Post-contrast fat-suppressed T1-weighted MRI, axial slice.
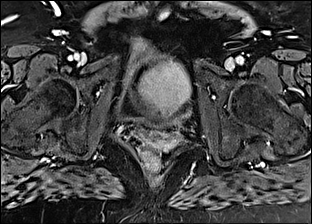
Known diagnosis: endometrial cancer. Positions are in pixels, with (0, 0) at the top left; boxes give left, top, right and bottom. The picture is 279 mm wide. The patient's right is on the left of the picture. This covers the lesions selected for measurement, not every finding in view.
- Uterus (part 1 of 2): 36 × 15 mm; <box>140 130 179 149</box>
- Uterus (part 2 of 2): 51 mm in long axis; <box>138 61 191 115</box>